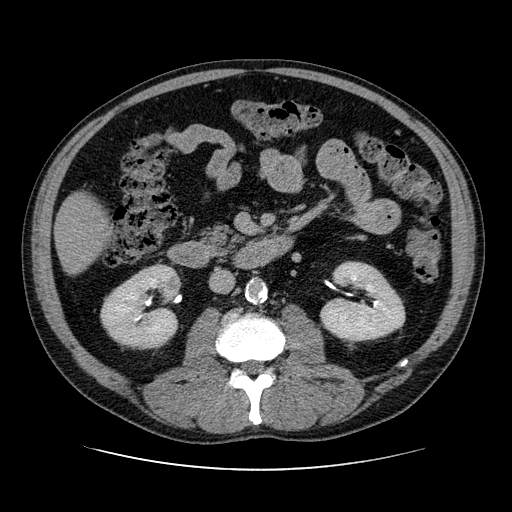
Picture 1: Delayed-phase CT, axial slice, soft-tissue window (W 350, L 50).
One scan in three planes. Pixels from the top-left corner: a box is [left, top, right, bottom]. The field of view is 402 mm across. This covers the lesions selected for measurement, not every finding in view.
Measured lesion:
- Right renal lesion: 14 × 12 mm, about 70 HU; box [165, 275, 180, 291]
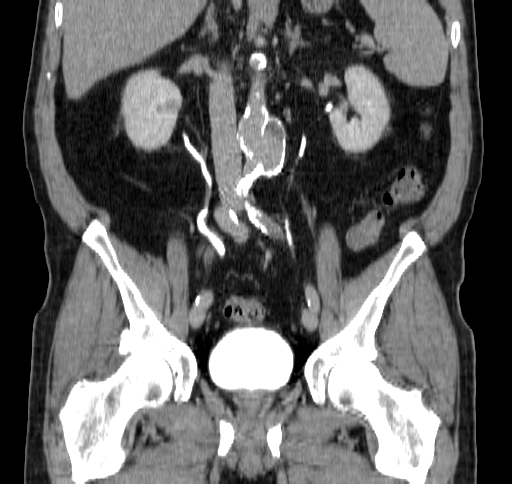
Picture 2: Coronal reformat of a contrast-enhanced CT (delayed phase), soft-tissue window (W 350, L 50).
- Right renal lesion: 14 × 11 mm, about 80 HU; box [165, 99, 180, 114]
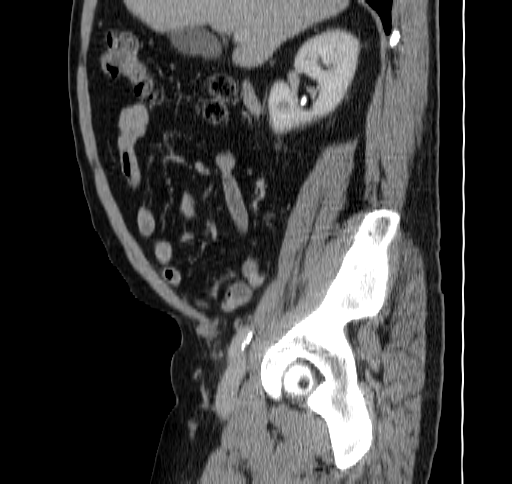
Picture 3: Sagittal reformat of a delayed-phase CT, soft-tissue window (W 350, L 50).
- Right renal lesion: 13 × 11 mm, mean 70 HU; box [276, 99, 291, 114]
Whole right renal lesion: 14 × 12 mm across and 12 mm from top to bottom; volume about 0.9 mL.